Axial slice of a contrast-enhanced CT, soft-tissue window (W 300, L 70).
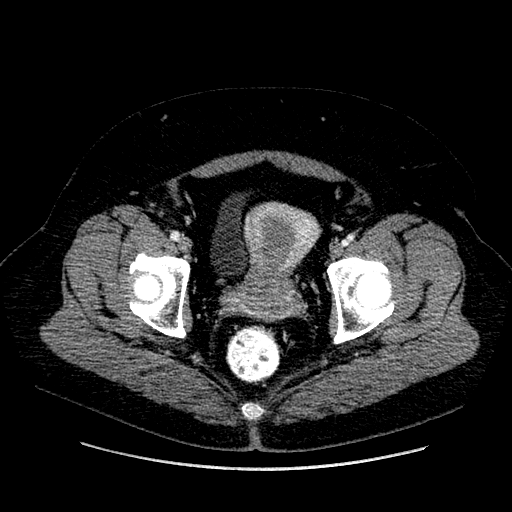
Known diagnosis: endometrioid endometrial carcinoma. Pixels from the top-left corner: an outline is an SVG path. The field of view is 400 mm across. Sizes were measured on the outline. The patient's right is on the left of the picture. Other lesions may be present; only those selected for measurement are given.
Region outlined for the tumor in the uterus: outline M270 214L293 221L298 229L297 241L284 266L283 276L298 297V308L293 314L281 317L245 312L235 304L238 293L260 258L258 223Z.